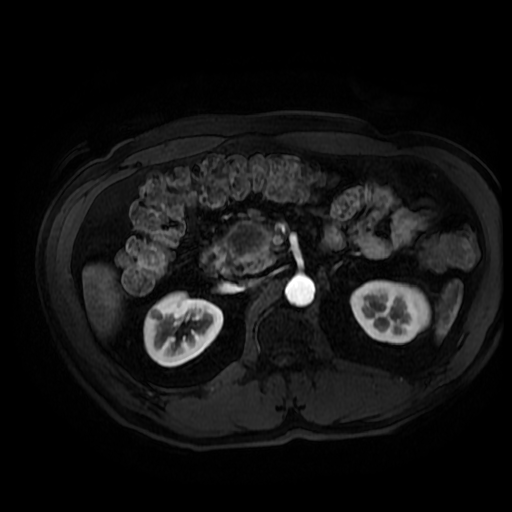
Picture 1: Post-contrast fat-suppressed T1-weighted MRI, axial slice.
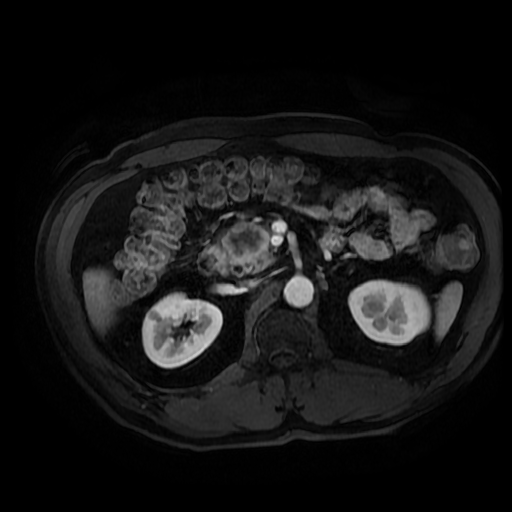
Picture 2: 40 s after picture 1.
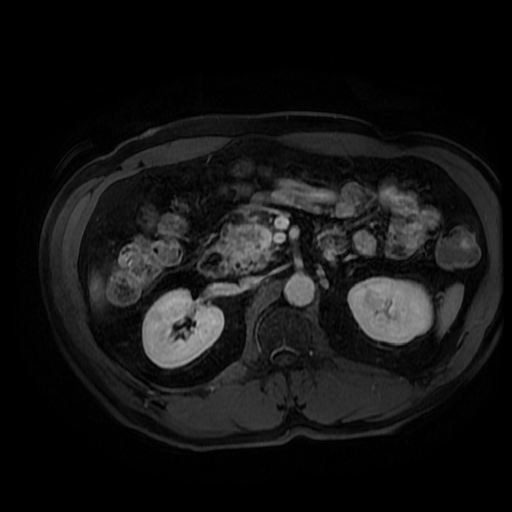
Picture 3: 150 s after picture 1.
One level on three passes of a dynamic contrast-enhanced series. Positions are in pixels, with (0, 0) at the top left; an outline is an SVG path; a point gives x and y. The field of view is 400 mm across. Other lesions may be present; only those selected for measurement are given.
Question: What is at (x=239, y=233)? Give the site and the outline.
Answer: Pancreatic head mass, 3.4 cm in long axis; outline M242 223L257 224L264 226L270 230L272 236L271 242L264 249L253 254H242L236 252L232 248L229 241V234L233 227Z.
The pancreatic head mass proved to be ductal adenocarcinoma of the pancreas.